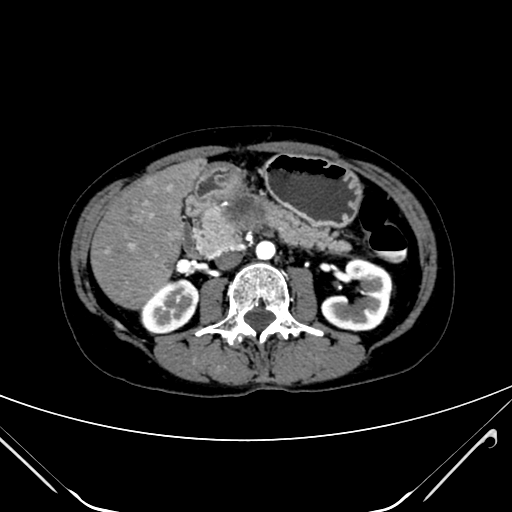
Contrast-enhanced CT, axial slice, soft-tissue window.
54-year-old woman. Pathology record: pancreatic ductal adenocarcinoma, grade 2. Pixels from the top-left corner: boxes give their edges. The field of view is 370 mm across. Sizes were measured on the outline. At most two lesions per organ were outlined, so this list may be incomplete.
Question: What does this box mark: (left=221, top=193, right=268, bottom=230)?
Answer: Mass in the head of the pancreas, 3.5 × 2.7 cm.